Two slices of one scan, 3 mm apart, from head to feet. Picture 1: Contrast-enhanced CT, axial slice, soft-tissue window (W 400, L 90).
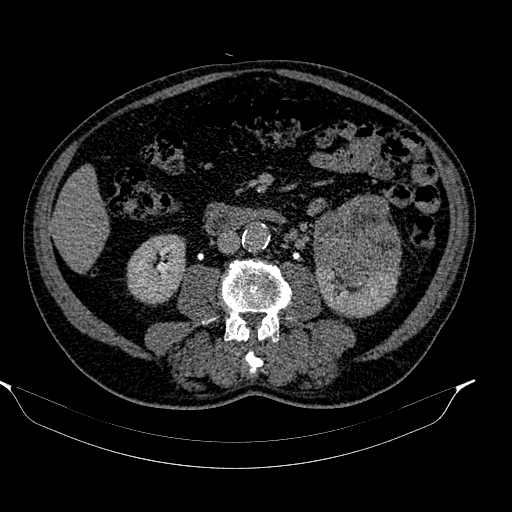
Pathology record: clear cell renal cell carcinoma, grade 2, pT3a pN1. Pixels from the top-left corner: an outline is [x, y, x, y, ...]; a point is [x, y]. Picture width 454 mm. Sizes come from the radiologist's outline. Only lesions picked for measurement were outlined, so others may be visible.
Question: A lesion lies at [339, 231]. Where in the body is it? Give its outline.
Answer: Mass in the left kidney, 85 mm in long axis; outline [358, 196, 382, 197, 389, 204, 389, 220, 400, 236, 400, 259, 397, 265, 386, 272, 358, 282, 349, 282, 337, 273, 320, 268, 314, 259, 315, 229, 320, 217].
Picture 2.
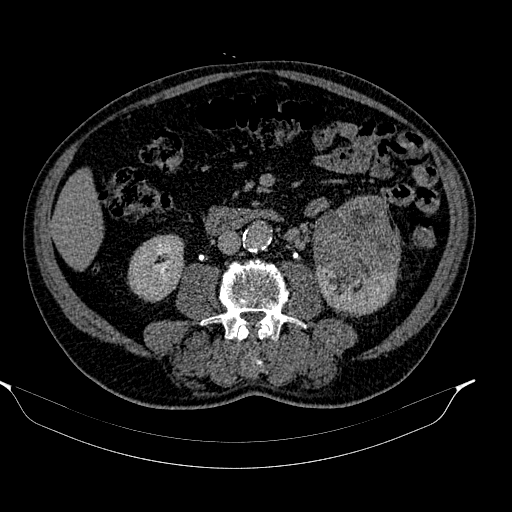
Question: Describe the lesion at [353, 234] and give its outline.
Answer: Mass in the left kidney, 82 mm in long axis; outline [360, 196, 380, 198, 387, 203, 387, 218, 400, 240, 401, 251, 397, 264, 385, 272, 352, 280, 343, 279, 320, 267, 314, 252, 314, 229, 318, 218].